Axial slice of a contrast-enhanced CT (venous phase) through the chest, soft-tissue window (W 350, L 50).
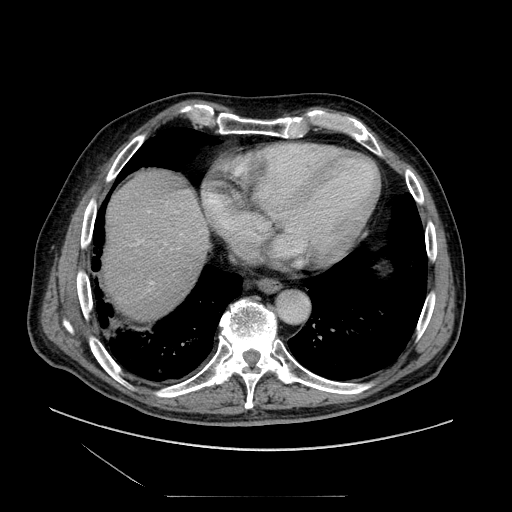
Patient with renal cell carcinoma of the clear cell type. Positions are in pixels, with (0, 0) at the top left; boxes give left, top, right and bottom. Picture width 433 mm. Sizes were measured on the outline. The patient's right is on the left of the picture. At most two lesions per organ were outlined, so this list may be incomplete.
[{"finding": "mediastinal lymph node", "details": "10 × 9 mm, averaging −35 HU", "box": "<box>243 279 254 289</box>"}]